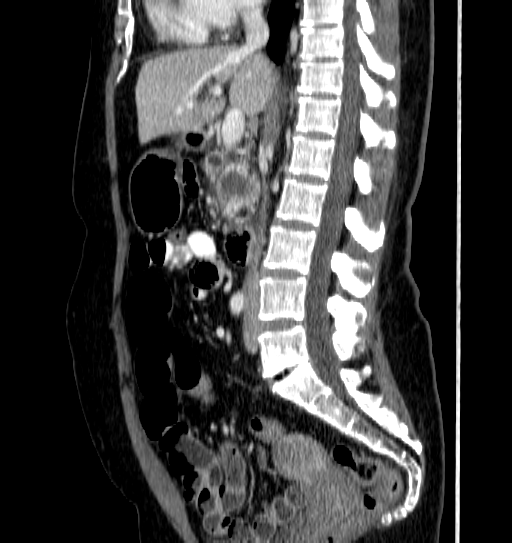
Sagittal reformat of a contrast-enhanced CT (venous phase), soft-tissue window (W 400, L 90).
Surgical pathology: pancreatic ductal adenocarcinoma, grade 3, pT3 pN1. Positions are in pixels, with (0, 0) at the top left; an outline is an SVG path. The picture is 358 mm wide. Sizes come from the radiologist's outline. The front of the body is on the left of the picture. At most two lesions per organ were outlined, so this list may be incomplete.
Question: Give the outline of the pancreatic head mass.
Answer: Outline M227 169H243L249 172L248 176L254 186L250 196H227L222 193L220 187L224 171Z, 2.5 cm in long axis.